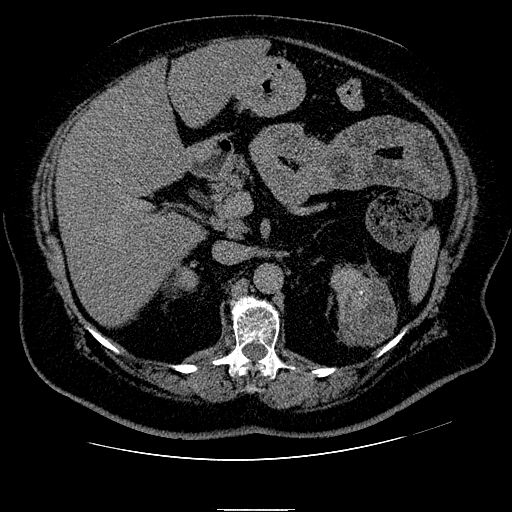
Picture 1: Axial slice of a delayed-phase CT, soft-tissue window (W 300, L 70).
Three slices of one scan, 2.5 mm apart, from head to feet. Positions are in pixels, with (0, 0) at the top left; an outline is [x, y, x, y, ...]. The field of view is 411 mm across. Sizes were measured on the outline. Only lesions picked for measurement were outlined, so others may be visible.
- Edge of the tumor in the right kidney: 31 × 24 mm; outline [179, 264, 187, 266, 197, 275, 198, 281, 196, 286, 191, 290, 183, 291, 173, 297, 165, 296, 162, 288, 172, 268]
- Left renal mass: 58 × 51 mm; outline [357, 279, 380, 282, 395, 303, 394, 329, 386, 340, 375, 346, 349, 346, 339, 333, 341, 289]
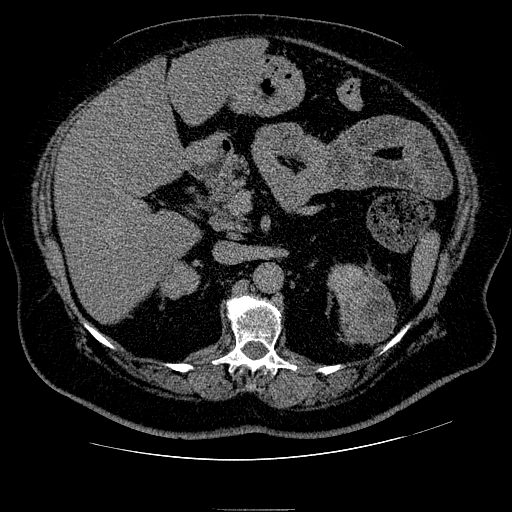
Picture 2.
- Tumor in the right kidney: 34 × 28 mm; outline [176, 260, 182, 260, 198, 274, 199, 283, 198, 287, 192, 291, 179, 297, 171, 298, 162, 294, 159, 291, 159, 278, 167, 263]
- Left renal mass: 61 × 44 mm; outline [357, 271, 366, 271, 384, 282, 393, 301, 396, 318, 394, 328, 387, 339, 377, 344, 351, 342, 342, 329, 343, 286, 347, 277]
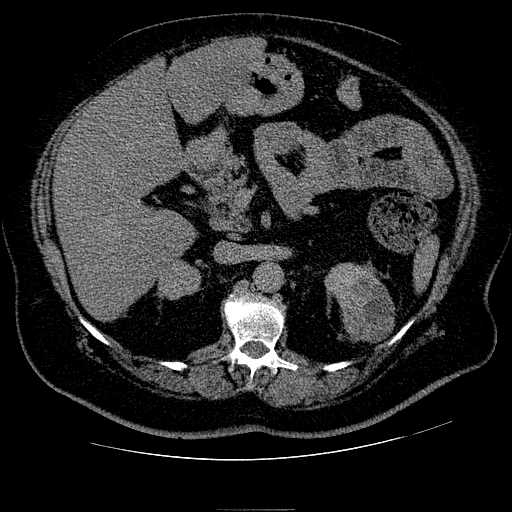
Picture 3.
- Tumor in the right kidney: 36 mm in long axis; outline [173, 259, 181, 260, 197, 269, 200, 276, 199, 287, 192, 293, 177, 299, 163, 297, 158, 289, 159, 269, 163, 263]
- Left renal mass: 63 × 42 mm; outline [356, 268, 371, 270, 390, 296, 395, 311, 395, 323, 385, 340, 356, 340, 346, 329, 343, 294, 346, 277]
The tumor in the right kidney proved to be clear cell renal cell carcinoma.